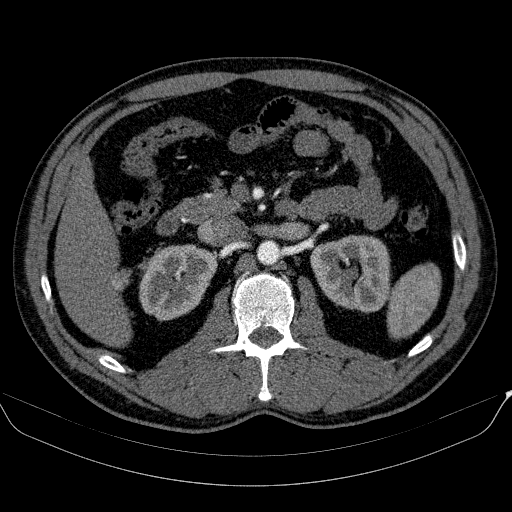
Picture 1: Axial slice of an arterial-phase CT, soft-tissue window.
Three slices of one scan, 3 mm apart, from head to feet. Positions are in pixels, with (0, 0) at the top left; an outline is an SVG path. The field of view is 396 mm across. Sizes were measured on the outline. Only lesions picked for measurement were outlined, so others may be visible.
The picture shows the edge of the right renal mass, 18 × 14 mm; outline M123 268L128 269L131 272V275L128 283L121 289H115L112 283L113 272Z.
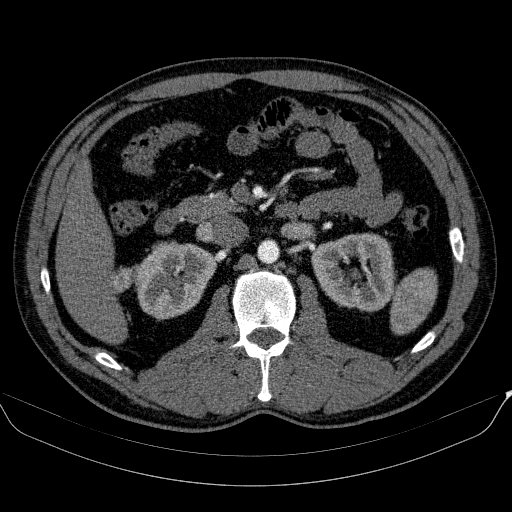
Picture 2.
The picture shows the outer part of the right renal mass, 24 × 18 mm; outline M119 266H129L133 268L134 272V278L128 287L121 293H117L113 291L110 287L109 276L111 270Z.
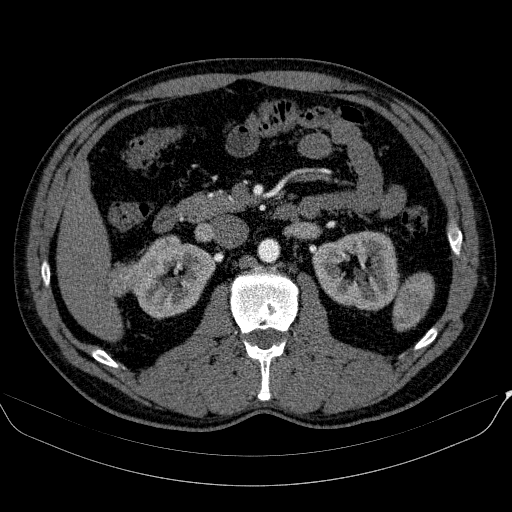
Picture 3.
A right renal mass is seen (29 mm in long axis); outline M129 263L136 268L137 279L134 285L123 296L120 297L115 296L109 293L106 279L107 273L110 267L116 264Z.
The right renal mass proved to be clear cell renal cell carcinoma.